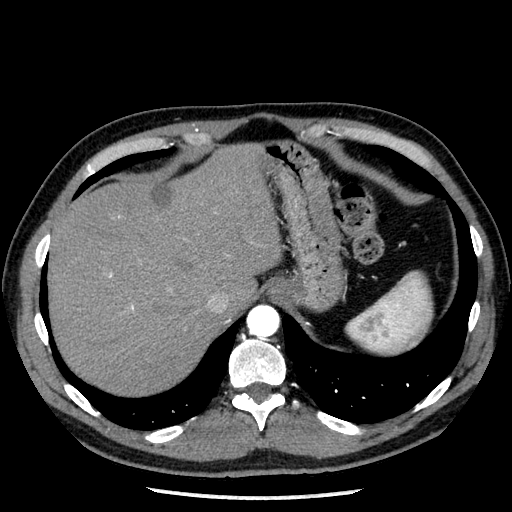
Picture 1: Axial slice of a contrast-enhanced CT (arterial phase), soft-tissue window.
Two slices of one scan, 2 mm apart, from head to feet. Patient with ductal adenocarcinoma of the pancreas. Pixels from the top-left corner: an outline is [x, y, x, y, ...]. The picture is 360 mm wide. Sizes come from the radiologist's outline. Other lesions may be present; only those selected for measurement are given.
The picture shows a lesion in the liver, 19 × 16 mm; outline [160, 183, 168, 184, 171, 188, 173, 195, 171, 203, 167, 208, 163, 209, 157, 208, 152, 201, 151, 196, 152, 187].
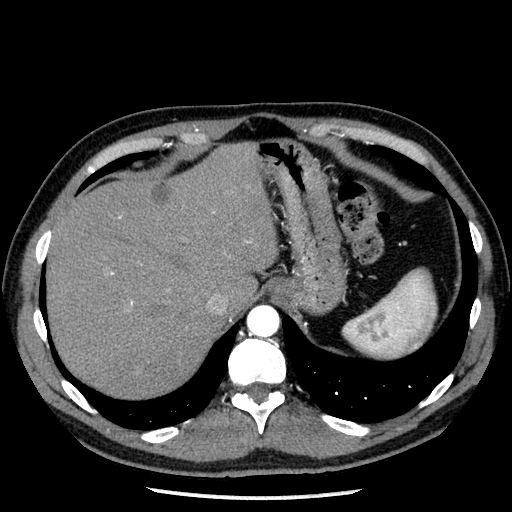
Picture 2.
A lesion in the liver is seen (18 × 16 mm); outline [159, 182, 166, 182, 170, 186, 172, 192, 170, 200, 165, 205, 157, 205, 152, 201, 150, 195, 151, 186].